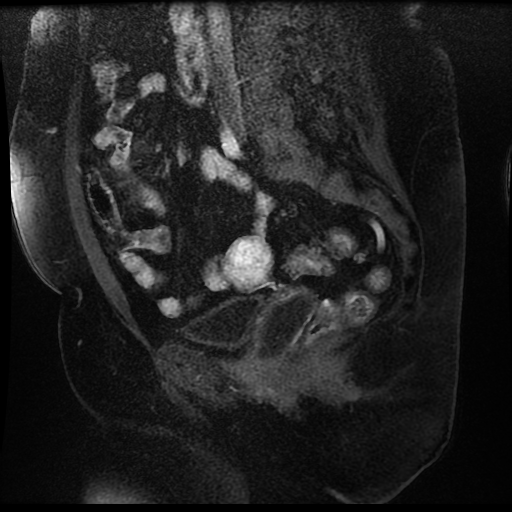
Post-contrast fat-suppressed T1-weighted MRI, sagittal slice.
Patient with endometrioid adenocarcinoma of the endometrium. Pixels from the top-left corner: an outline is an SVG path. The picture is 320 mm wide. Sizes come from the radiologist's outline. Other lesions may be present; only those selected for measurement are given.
[{"finding": "tumor-bearing uterus", "details": "35 × 32 mm", "outline": "M243 236H255L263 239L270 247L273 257L272 267L263 283L251 289L243 290L231 284L224 278L222 272V261L226 250L237 238Z"}]